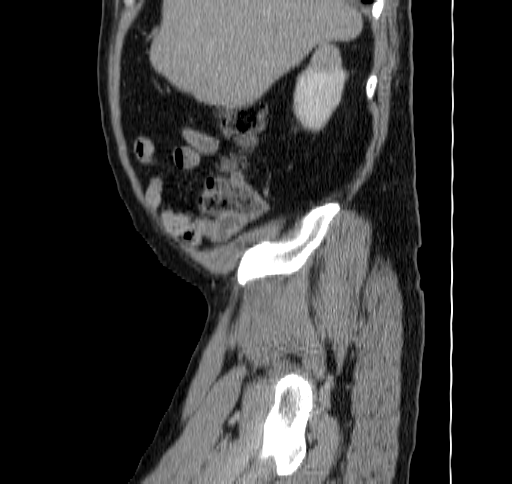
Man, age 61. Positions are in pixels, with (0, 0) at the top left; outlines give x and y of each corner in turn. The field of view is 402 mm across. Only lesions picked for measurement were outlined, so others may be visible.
[{"finding": "tumor in the right kidney", "details": "26 mm in long axis", "outline": "<outline>321 41 327 41 335 45 340 54 340 65 331 72 317 72 310 65 314 51</outline>"}]
The tumor in the right kidney proved to be clear cell renal cell carcinoma.
Contrast-enhanced CT (delayed phase), sagittal reformat, soft-tissue window (W 350, L 50).